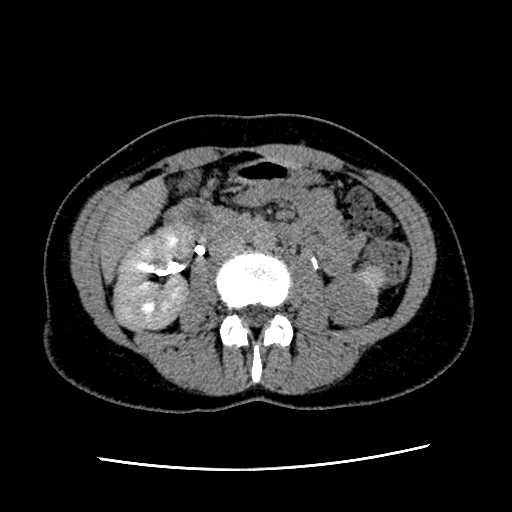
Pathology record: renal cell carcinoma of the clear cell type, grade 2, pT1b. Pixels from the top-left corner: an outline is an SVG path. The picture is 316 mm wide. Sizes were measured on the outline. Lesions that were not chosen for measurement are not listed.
A left renal mass is seen (3.3 × 3.3 cm); outline M343 274H355L366 278L373 286L376 294V306L371 317L362 323L354 325L340 324L333 320L329 315L325 304L326 289L330 281L337 276Z.
Delayed-phase CT, axial slice, soft-tissue window.